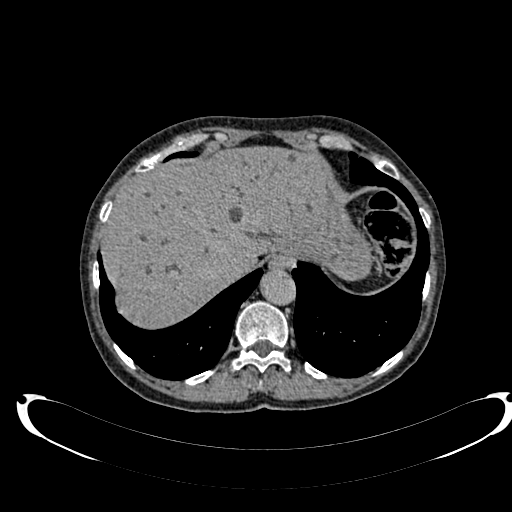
Contrast-enhanced CT, axial slice, soft-tissue window (W 350, L 50).
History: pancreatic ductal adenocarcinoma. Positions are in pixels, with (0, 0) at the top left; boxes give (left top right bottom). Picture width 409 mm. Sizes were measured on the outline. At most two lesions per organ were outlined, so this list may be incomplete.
Hepatic lesion: 14 mm in long axis, averaging 0 HU; box (228 206 243 222).